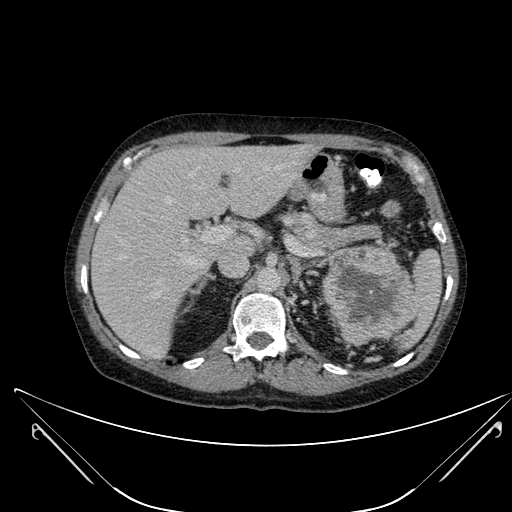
Picture 1: Venous-phase CT, axial slice, soft-tissue window (W 350, L 50).
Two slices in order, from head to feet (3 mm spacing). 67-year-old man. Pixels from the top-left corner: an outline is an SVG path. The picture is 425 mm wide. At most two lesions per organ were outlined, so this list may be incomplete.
[{"finding": "mass in the left kidney", "details": "84 mm in long axis, averaging 65 HU", "outline": "M367 245L395 255L399 266L409 277L416 307L413 318L397 332L353 344L343 338L324 300L322 285L341 253L352 247Z"}]
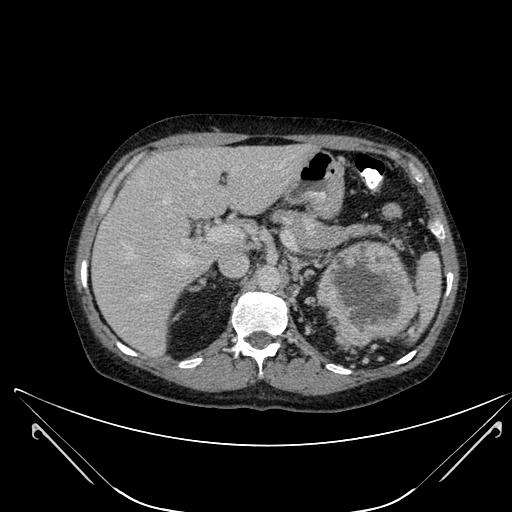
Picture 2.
[{"finding": "mass in the left kidney", "details": "92 × 83 mm, averaging 60 HU", "outline": "M365 241L387 245L395 251L408 276L416 300L415 313L394 334L373 338L362 345L340 344L336 338L337 320L317 298L321 278L337 253L347 247Z"}]
Pathology of the mass in the left kidney: clear cell RCC.